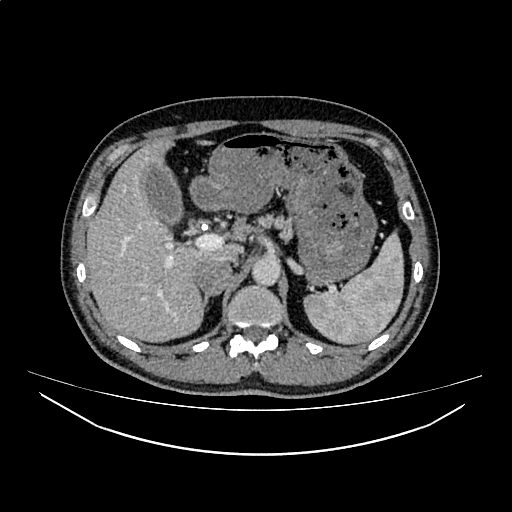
Picture 1: Axial slice of a contrast-enhanced CT, soft-tissue window (W 350, L 50).
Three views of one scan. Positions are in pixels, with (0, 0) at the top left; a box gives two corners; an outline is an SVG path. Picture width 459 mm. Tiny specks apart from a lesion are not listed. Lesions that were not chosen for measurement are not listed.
A right adrenal mass is seen (37 × 34 mm); outline M207 258L223 261L228 263L231 269V277L226 286L219 293L212 295L201 291L196 285L192 277V269L194 264L200 260Z.
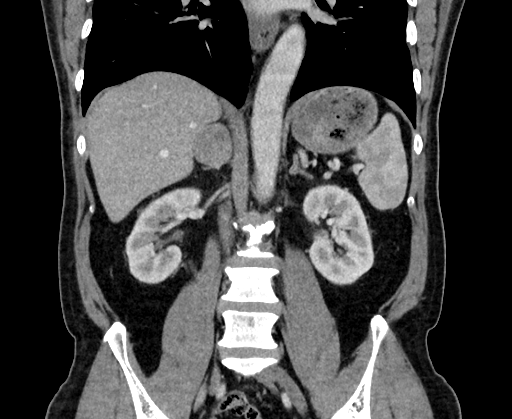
Picture 2: Coronal reformat of a contrast-enhanced CT, soft-tissue window (W 350, L 50).
Right adrenal mass: 40 × 35 mm; outline M213 123H219L229 132L232 149L228 160L220 166H211L197 160L192 147L198 130Z. Mass in the left adrenal gland: 22 × 10 mm; outline M292 165H297L312 176H305L300 173L293 175L288 173Z.
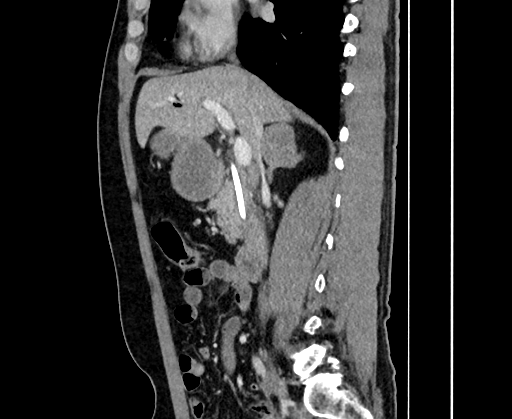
Picture 3: Contrast-enhanced CT, sagittal reformat, soft-tissue window.
Outer part of the mass in the head of the pancreas: 8 mm in long axis; box x1=247 y1=205 x2=255 y2=209. A right adrenal mass is seen (43 × 32 mm); outline M277 122H284L290 129L297 154L295 157L296 163L294 166H269L258 147L265 130Z.
In three dimensions the right adrenal mass is 37 × 34 mm across and 41 mm from top to bottom, with a volume near 24 mL.